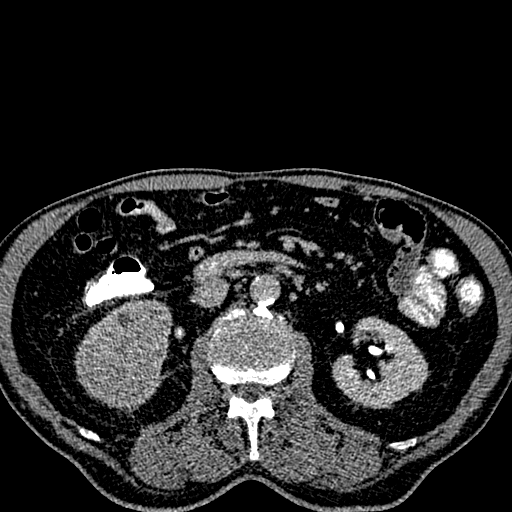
Contrast-enhanced CT (delayed phase), axial slice, soft-tissue window (W 300, L 70).
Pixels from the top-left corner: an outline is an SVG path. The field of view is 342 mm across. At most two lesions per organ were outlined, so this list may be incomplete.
[{"finding": "region outlined for the tumor in the right kidney", "details": "79 × 59 mm, about 80 HU", "outline": "M136 299L159 302L169 309L172 323L159 381L153 393L138 406L123 409L95 401L83 388L77 372L76 353L80 343L97 321L127 302Z"}]
Pathology of the tumor in the right kidney: clear cell RCC.